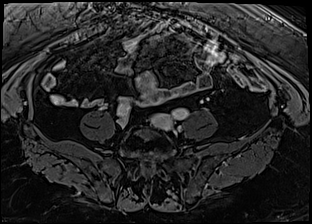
TECHNIQUE: Post-contrast fat-suppressed T1-weighted MRI, axial slice.
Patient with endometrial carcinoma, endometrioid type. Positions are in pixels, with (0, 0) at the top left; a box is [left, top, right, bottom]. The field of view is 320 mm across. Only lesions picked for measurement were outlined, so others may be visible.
FINDINGS: Outer part of the uterus: 3.0 × 2.5 cm; box [135, 70, 158, 98].